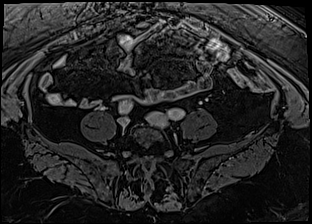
Post-contrast fat-suppressed T1-weighted MRI, axial slice.
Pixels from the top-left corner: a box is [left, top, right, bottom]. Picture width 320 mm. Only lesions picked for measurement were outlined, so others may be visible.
The outer part of the uterus is seen (1.0 × 0.7 cm); box [142, 73, 151, 80].